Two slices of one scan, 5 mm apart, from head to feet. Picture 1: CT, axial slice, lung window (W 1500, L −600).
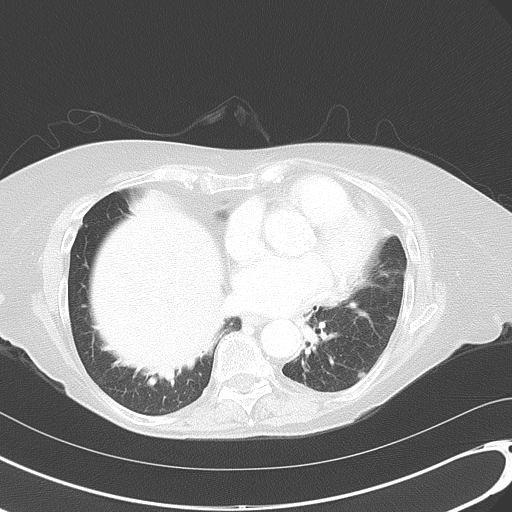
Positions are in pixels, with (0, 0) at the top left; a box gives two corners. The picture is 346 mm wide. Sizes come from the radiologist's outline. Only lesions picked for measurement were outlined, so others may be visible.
- Left pulmonary lesion: 6 mm in long axis; box x1=357 y1=372 x2=365 y2=377
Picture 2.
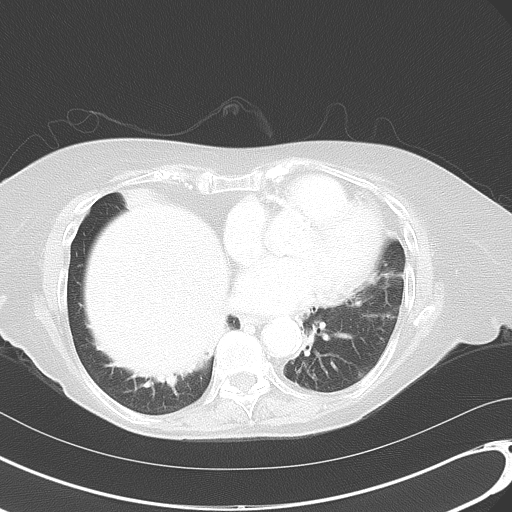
- Left pulmonary lesion: 4 mm in long axis; box x1=358 y1=372 x2=363 y2=377